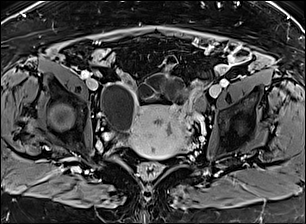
Post-contrast fat-suppressed T1-weighted MRI, axial slice.
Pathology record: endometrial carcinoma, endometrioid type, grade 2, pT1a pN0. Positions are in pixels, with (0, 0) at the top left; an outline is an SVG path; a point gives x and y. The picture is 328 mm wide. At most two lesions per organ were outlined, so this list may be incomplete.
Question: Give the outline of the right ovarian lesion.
Answer: Outline M126 74L134 82L137 113L131 129L123 132L110 127L100 108V96L106 83L120 82L122 75Z, 63 × 40 mm.
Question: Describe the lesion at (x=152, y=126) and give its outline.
Answer: Endometrial mass, 48 × 37 mm; outline M159 112L166 113L175 121V139L165 152L158 155H151L142 145L143 126L149 116Z.
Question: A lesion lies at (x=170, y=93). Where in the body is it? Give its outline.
Answer: Lesion in the left ovary (part 1 of 2), 56 mm in long axis; outline M163 73L180 77L187 90V96L184 104L177 105L167 99L163 92L152 99L140 98L137 95L136 89L147 77Z.
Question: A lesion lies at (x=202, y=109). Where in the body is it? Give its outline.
Answer: Lesion in the left ovary (part 2 of 2), 19 mm in long axis; outline M201 94H204L205 97L206 107L204 111H199L195 109L194 105L197 96Z.